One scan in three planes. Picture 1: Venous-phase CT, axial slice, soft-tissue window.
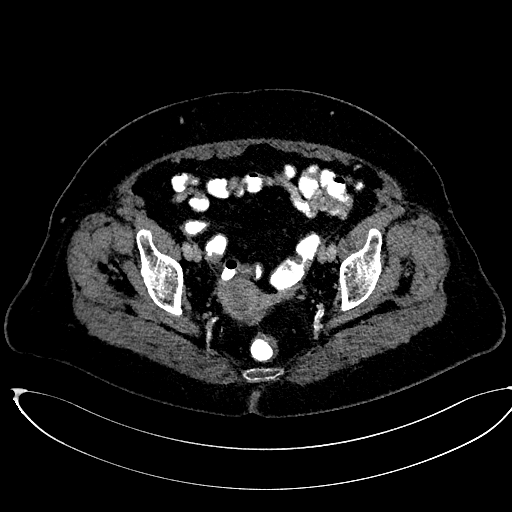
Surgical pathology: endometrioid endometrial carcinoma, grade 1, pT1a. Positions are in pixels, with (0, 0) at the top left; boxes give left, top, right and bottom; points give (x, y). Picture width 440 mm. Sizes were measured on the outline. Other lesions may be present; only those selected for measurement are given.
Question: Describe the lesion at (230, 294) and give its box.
Answer: Uterine tumor, 3.1 × 2.9 cm; <box>223 280 255 313</box>.
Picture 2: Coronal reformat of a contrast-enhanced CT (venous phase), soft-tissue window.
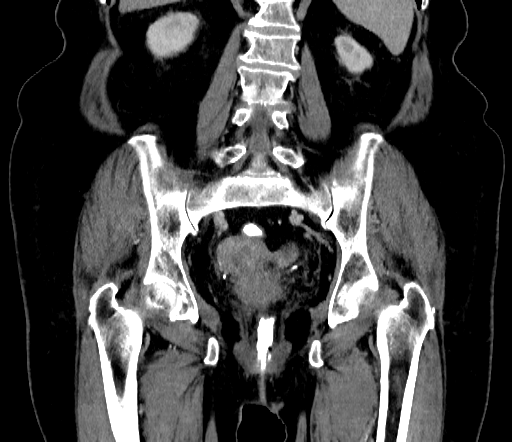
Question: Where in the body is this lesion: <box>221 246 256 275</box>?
Answer: Uterine tumor, 3.1 × 2.6 cm.
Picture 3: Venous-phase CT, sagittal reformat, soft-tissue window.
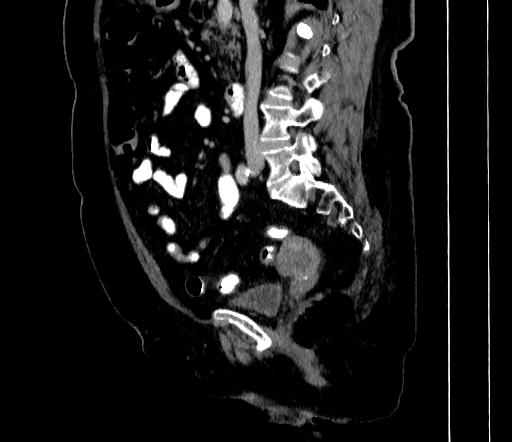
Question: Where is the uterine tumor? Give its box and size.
Answer: <box>277 246 313 275</box>, 3.3 × 2.7 cm.
Over the whole scan the uterine tumor measures 3.2 × 2.9 cm across and 2.5 cm from top to bottom, about 12 mL.